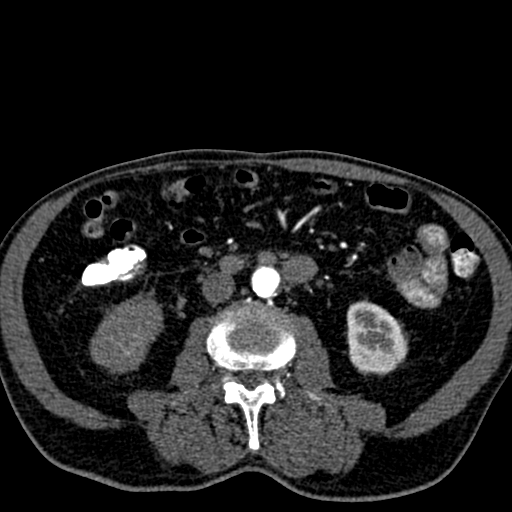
Axial slice of a contrast-enhanced CT (arterial phase), soft-tissue window (W 450, L 110).
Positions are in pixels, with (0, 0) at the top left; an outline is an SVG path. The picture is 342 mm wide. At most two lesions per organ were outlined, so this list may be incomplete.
The outlined region in the right kidney is seen (62 × 37 mm, about 65 HU); outline M143 292H154L162 314V326L137 366L126 371H113L94 363L90 357L89 346L104 316L127 299Z. Para-aortic lymph node: 19 mm in short axis, about 65 HU; outline M298 255H308L310 256L316 262L317 267V272L312 278L302 283H292L284 277L282 272V267L285 260Z.